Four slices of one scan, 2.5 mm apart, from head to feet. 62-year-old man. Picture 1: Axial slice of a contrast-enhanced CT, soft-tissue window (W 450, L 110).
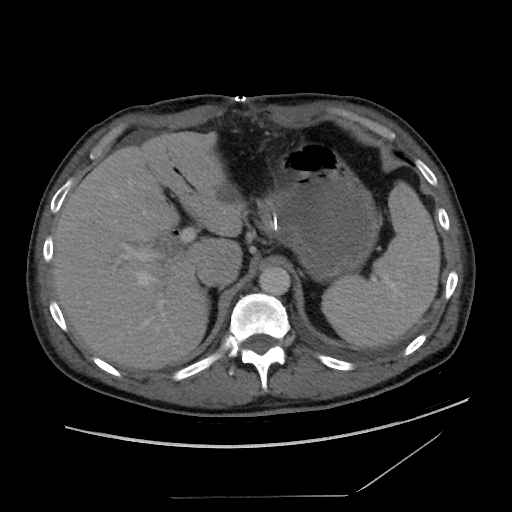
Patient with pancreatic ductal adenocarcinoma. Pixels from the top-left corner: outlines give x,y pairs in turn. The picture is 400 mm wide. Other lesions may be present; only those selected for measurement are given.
[{"finding": "mass in the liver", "details": "26 × 18 mm, about 45 HU", "outline": "(222,182,228,182,235,185,242,198,241,204,225,205,220,203,212,195,213,186)"}]
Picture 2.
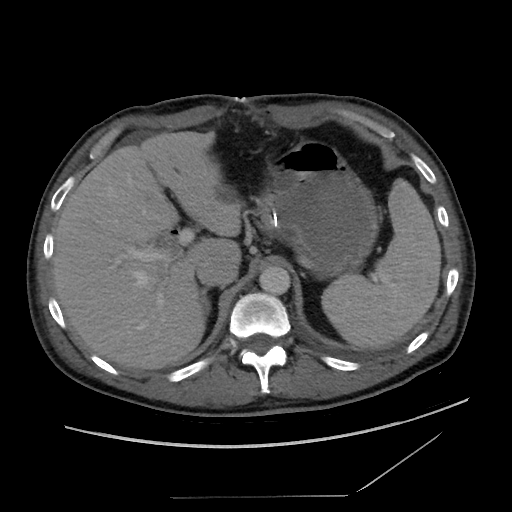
[{"finding": "mass in the liver", "details": "24 × 17 mm, mean 45 HU", "outline": "(216,184,227,184,232,186,239,195,238,203,233,205,225,205,219,203,212,196,212,186)"}]
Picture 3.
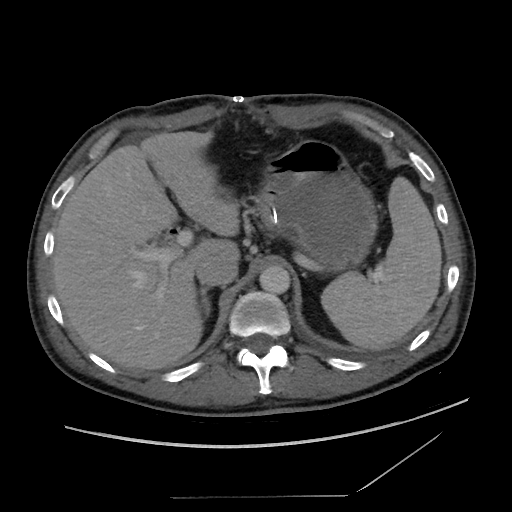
[{"finding": "mass in the liver", "details": "22 × 13 mm, about 45 HU", "outline": "(219,184,231,189,235,198,234,202,230,204,226,204,214,199,210,194,211,188,214,185)"}]
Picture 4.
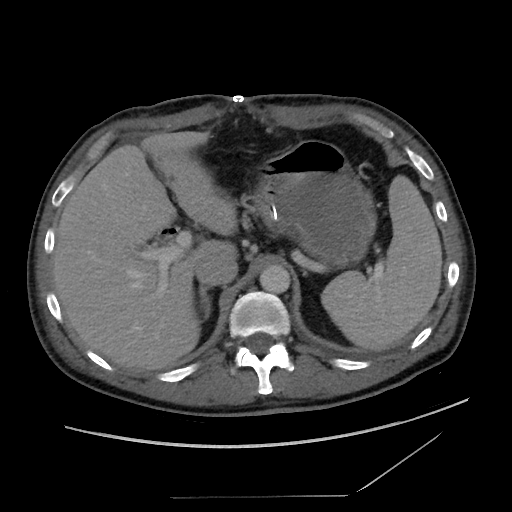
[{"finding": "outer part of the mass in the liver", "details": "18 mm in long axis", "outline": "(214,185,217,185,225,189,230,195,231,199,228,201,218,200,213,198,211,193,211,189)"}]